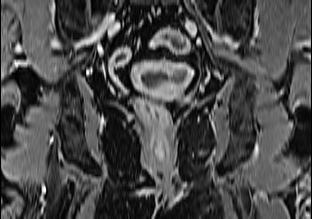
Post-contrast fat-suppressed T1-weighted MRI, coronal reformat.
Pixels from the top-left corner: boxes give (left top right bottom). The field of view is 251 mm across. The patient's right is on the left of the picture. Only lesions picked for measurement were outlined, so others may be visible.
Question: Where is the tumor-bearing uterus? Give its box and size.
Answer: Box (131 60 192 99), 5.0 cm in long axis.
Pathology of the tumor in the uterus: endometrioid endometrial carcinoma.